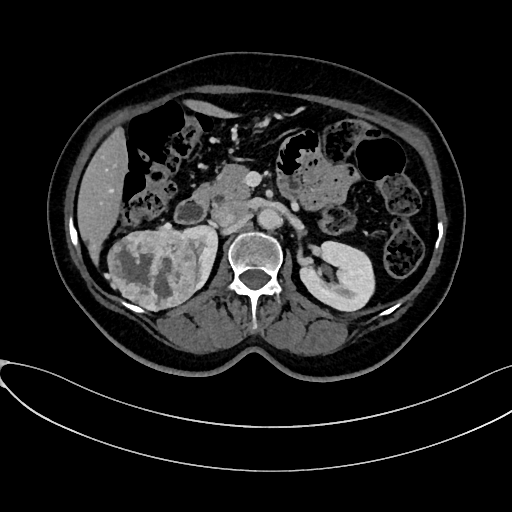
TECHNIQUE: Axial slice of a venous-phase CT, soft-tissue window (W 450, L 110).
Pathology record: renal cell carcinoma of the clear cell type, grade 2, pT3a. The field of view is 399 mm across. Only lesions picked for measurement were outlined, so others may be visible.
FINDINGS: Right renal mass: 7.3 × 6.4 cm.